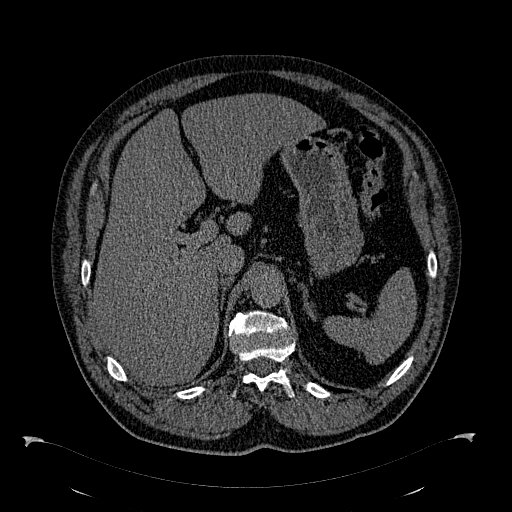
Delayed-phase CT, axial slice, soft-tissue window (W 450, L 110).
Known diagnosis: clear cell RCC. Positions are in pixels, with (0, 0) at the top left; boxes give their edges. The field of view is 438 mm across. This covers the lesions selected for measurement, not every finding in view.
Measured lesion: The picture shows a lesion in the right adrenal gland, 15 mm in long axis, averaging 30 HU; box (left=219, top=275, right=235, bottom=289).